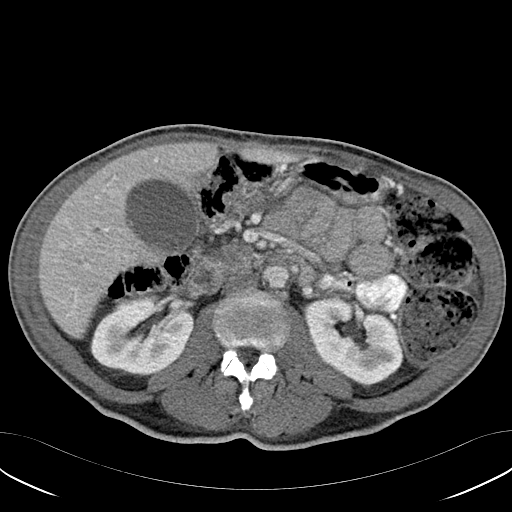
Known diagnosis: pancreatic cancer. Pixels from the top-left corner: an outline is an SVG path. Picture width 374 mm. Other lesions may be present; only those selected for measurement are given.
[{"finding": "pancreatic mass", "details": "22 mm in long axis", "outline": "M231 242H236L252 249L253 253L248 265L241 268H237L231 265L225 251V245Z"}]
Contrast-enhanced CT (venous phase), axial slice, soft-tissue window.